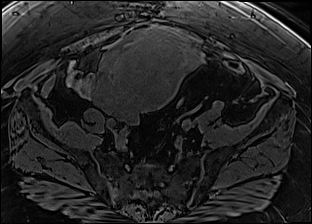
Picture 1: Post-contrast fat-suppressed T1-weighted MRI, axial slice.
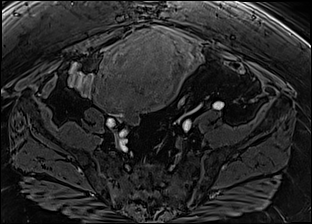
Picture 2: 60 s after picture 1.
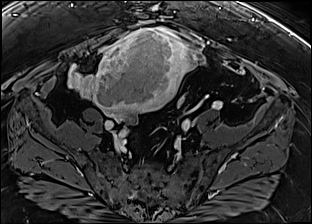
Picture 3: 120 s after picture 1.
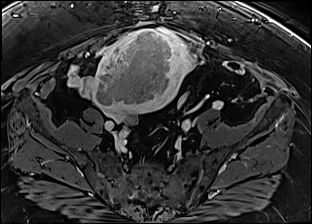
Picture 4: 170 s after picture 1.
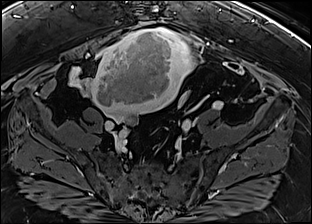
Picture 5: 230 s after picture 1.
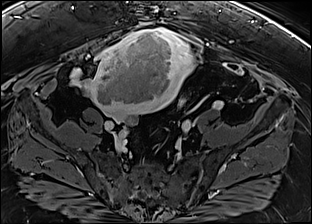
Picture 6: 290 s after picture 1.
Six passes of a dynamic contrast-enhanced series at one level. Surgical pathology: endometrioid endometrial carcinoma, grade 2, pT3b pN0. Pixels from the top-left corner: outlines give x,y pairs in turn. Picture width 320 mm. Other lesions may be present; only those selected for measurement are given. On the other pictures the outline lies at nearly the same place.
The tumor-bearing uterus is seen (117 × 82 mm); outline (159,28,189,44,197,63,181,83,174,98,159,110,131,113,118,123,92,102,89,86,103,52,130,33).
Signal of the tumor-bearing uterus, relative to picture 1: 1.3× on picture 2, 2.2× on picture 3, 2.3× on picture 4, 2.3× on picture 5 and 2.3× on picture 6.